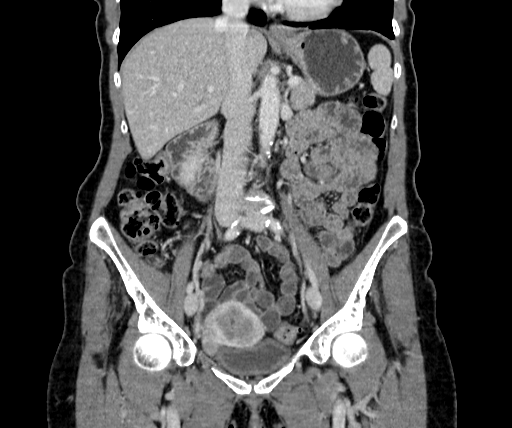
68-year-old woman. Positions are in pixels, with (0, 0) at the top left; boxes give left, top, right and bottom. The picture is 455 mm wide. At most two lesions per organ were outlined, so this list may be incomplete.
[{"finding": "uterus (wall and tumor together)", "details": "59 mm in long axis, about 90 HU", "box": "<box>199 300 265 354</box>"}]
Pathology of the tumor in the uterus: endometrial carcinoma, endometrioid type.
Coronal reformat of a venous-phase CT, soft-tissue window (W 350, L 50).